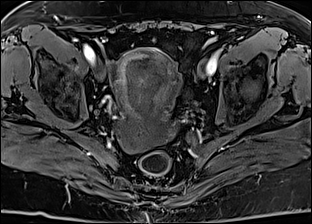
Picture 1: Post-contrast fat-suppressed T1-weighted MRI, axial slice.
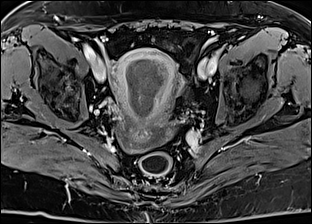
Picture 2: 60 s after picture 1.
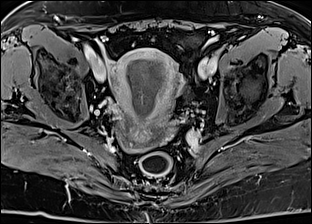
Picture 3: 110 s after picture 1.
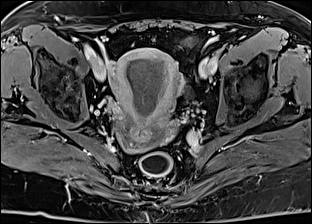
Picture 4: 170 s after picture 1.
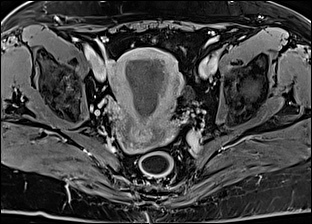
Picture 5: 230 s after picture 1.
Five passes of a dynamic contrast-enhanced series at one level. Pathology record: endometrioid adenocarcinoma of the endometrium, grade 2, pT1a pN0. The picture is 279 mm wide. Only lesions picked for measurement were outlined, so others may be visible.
FINDINGS: The picture shows the tumor-bearing uterus, 8.6 × 5.9 cm.
Compared with picture 1, the tumor-bearing uterus has a signal of 1.5× on picture 2, 1.5× on picture 3, 1.5× on picture 4 and 1.4× on picture 5.